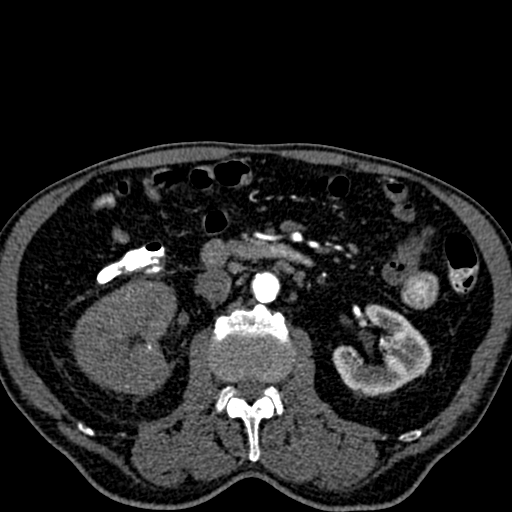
Picture 1: Arterial-phase CT, axial slice, soft-tissue window (W 450, L 110).
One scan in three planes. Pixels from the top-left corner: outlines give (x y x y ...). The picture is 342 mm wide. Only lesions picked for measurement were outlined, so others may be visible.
The picture shows the outlined region in the right kidney, 83 × 71 mm, about 55 HU; outline (140 280 165 282 172 285 178 295 178 308 159 337 159 347 169 367 169 377 162 388 150 394 121 395 112 392 88 377 76 358 74 336 80 321 95 300 122 285).
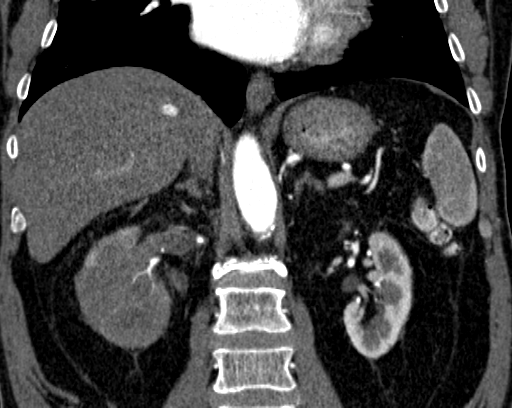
Picture 2: Coronal reformat of an arterial-phase CT, soft-tissue window (W 450, L 110).
Outlined region in the right kidney: 90 mm in long axis, about 60 HU; outline (166 230 183 230 190 236 169 238 193 239 192 247 181 254 157 252 141 257 148 261 148 267 155 272 150 274 159 279 159 286 167 291 169 311 165 330 144 348 124 348 109 342 92 326 82 310 74 280 88 257 109 241 159 235).
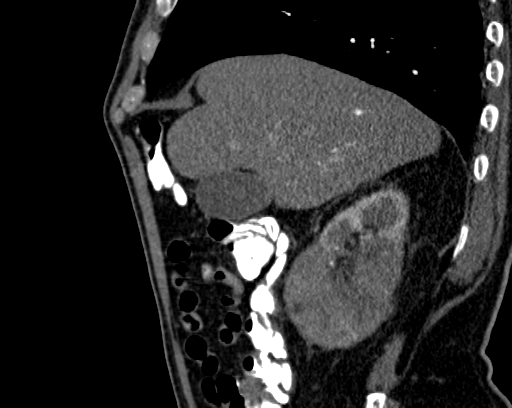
Picture 3: Arterial-phase CT, sagittal reformat, soft-tissue window (W 450, L 110).
The outlined region in the right kidney is seen (90 × 73 mm, about 55 HU); outline (347 219 353 221 349 225 356 232 343 243 343 247 360 248 373 239 394 239 394 245 401 248 401 275 393 289 395 292 390 310 374 332 347 348 322 348 304 340 293 323 284 298 287 273 291 268 293 259 307 248 321 243 336 221).
Over the whole scan the outlined region in the right kidney measures 99 × 71 mm across and 86 mm from top to bottom, about 220 mL.
The tumor in the right kidney proved to be renal cell carcinoma of the clear cell type.